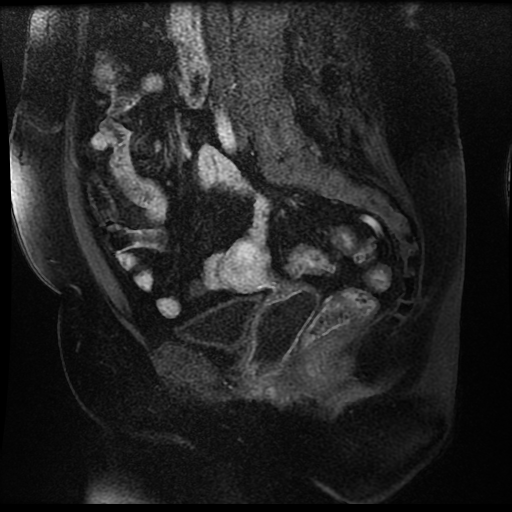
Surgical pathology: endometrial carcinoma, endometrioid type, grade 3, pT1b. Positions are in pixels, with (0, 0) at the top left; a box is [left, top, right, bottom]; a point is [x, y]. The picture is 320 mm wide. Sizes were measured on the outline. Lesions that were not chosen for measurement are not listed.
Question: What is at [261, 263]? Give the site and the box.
Answer: Tumor-bearing uterus, 37 × 34 mm; box [217, 238, 274, 292].
Sagittal slice of a post-contrast fat-suppressed T1-weighted MRI.